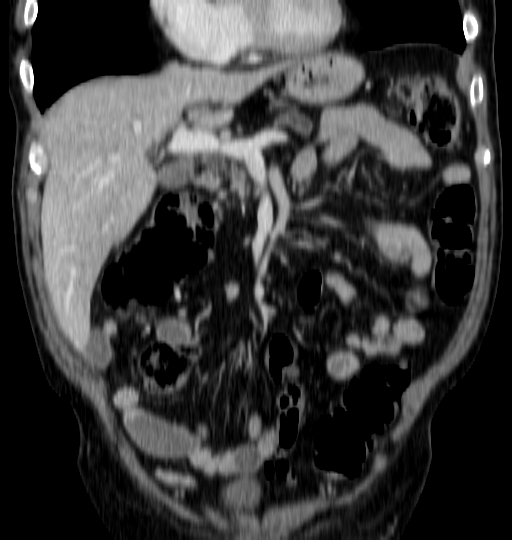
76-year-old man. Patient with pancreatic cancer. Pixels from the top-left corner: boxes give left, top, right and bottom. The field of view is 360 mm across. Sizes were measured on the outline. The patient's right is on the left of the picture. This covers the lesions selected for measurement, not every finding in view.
A tumor in the pancreas (part 1 of 2) is seen (16 mm in long axis, averaging 60 HU); <box>229 178 250 194</box>. The picture shows a tumor in the pancreas (part 2 of 2), 6 mm in long axis; <box>252 188 260 191</box>.
Coronal reformat of a contrast-enhanced CT, soft-tissue window (W 360, L 60).